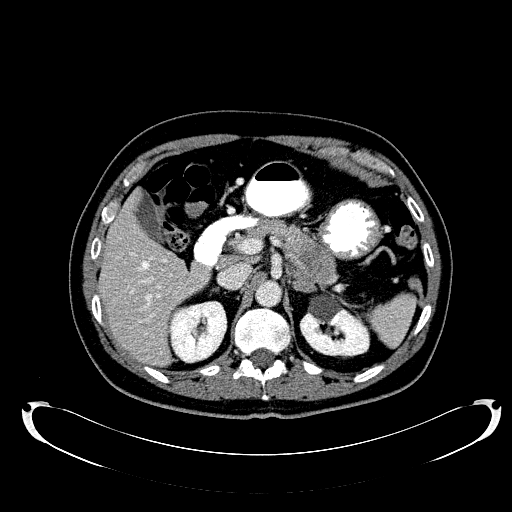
Picture 1: Axial slice of a CT, soft-tissue window.
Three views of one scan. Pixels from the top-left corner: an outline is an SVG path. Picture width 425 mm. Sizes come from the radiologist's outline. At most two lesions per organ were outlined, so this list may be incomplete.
- Tumor in the pancreas: 4.9 × 3.5 cm; outline M298 235H305L319 243L329 251L335 266V275L331 283L325 284L318 281L313 284H307L298 280L295 261L288 250V242Z
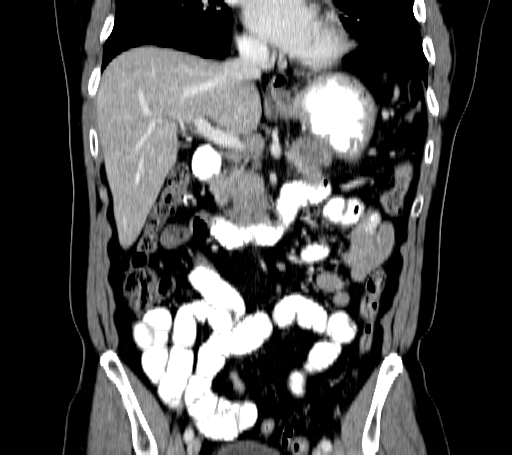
Picture 2: Coronal reformat of a CT, soft-tissue window.
- Tumor in the pancreas: 3.6 × 3.3 cm; outline M300 137H315L324 141L331 149L332 153L329 160L330 164L321 167L322 172L318 176H305L298 172L297 169L300 164L293 161L295 156L291 153L295 150V142Z
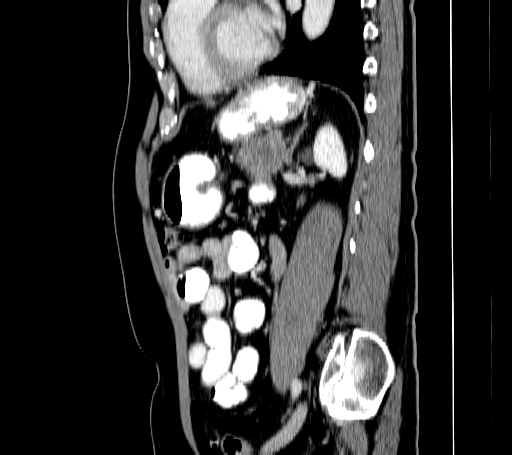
Picture 3: CT, sagittal reformat, soft-tissue window.
- Tumor in the pancreas: 4.0 × 3.3 cm; outline M249 138H280L284 153L278 159V168L272 175L253 176L241 165L237 155L241 145Z
Over the whole scan the tumor in the pancreas measures 4.9 × 3.5 cm across and 3.3 cm from top to bottom, about 24 mL.
The tumor in the pancreas proved to be ductal adenocarcinoma of the pancreas.